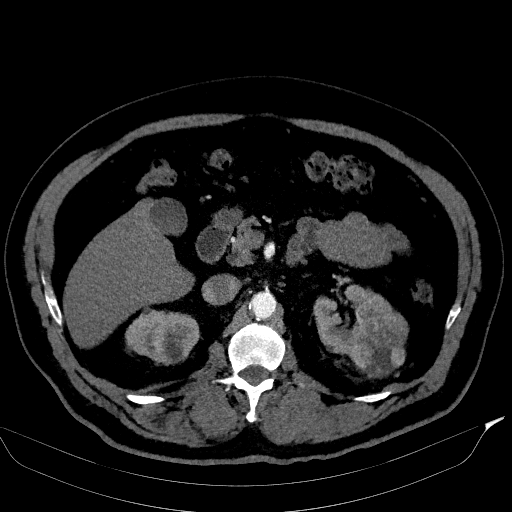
Axial slice of an arterial-phase CT, soft-tissue window.
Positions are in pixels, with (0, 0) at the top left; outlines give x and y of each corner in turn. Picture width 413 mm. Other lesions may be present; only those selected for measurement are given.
[{"finding": "mass in the left kidney", "details": "6.8 × 4.7 cm", "outline": "<outline>372 294 382 295 405 318 408 327 402 363 378 377 371 377 363 373 354 364 350 354 356 308 363 298</outline>"}]
Tissue diagnosis of the mass in the left kidney: clear cell RCC.